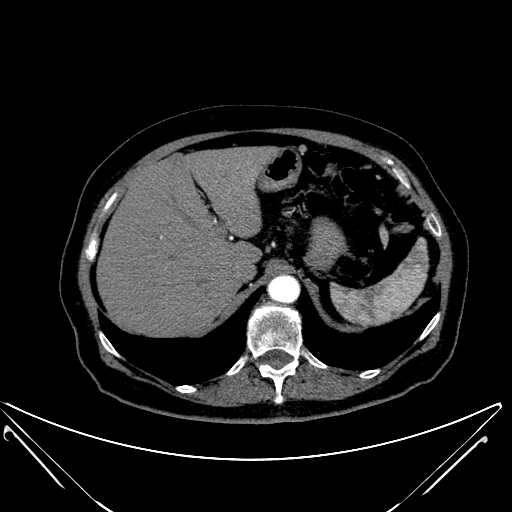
Contrast-enhanced CT, axial slice, soft-tissue window.
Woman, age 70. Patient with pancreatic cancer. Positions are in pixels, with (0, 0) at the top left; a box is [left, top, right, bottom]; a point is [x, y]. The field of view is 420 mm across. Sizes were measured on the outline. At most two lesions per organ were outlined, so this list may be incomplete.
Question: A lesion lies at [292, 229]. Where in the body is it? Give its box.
Answer: Perigastric lymph node, 11 × 6 mm; box [287, 220, 297, 232].